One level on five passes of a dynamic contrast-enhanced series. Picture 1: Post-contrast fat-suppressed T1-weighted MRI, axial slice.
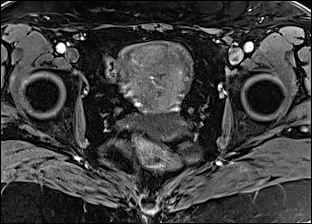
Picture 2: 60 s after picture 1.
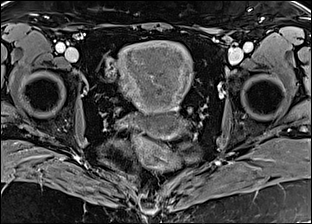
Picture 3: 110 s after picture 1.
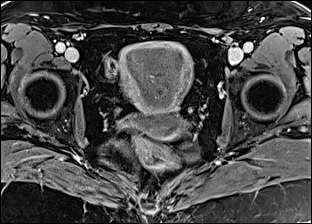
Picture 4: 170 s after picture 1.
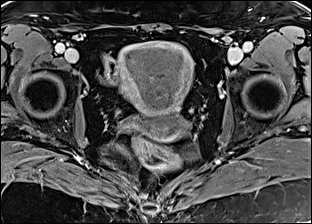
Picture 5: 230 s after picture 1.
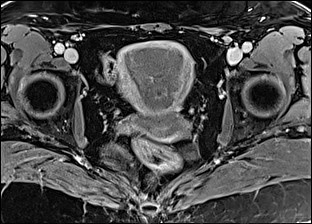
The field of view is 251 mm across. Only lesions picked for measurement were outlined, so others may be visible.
The picture shows the uterus (wall and tumor together), 73 × 60 mm.
Tissue diagnosis of the tumor in the uterus: endometrioid endometrial carcinoma.